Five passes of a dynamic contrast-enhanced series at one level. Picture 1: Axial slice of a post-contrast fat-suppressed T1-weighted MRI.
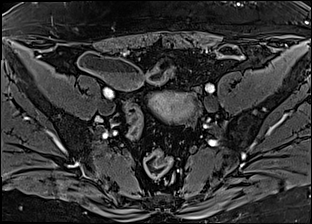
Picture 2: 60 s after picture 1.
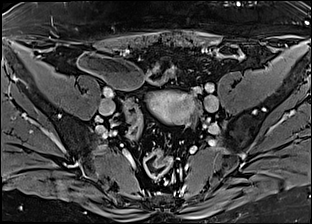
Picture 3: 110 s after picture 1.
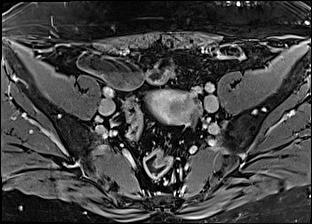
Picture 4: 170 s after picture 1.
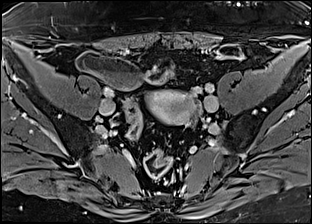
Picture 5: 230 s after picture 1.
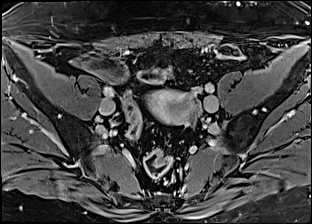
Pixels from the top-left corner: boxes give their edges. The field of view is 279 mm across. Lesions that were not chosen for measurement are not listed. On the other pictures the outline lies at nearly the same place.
The picture shows the uterus, 41 × 31 mm; box (left=146, top=90, right=191, bottom=124).
Compared with picture 1, the uterus has a signal of 1.4× on picture 2, 1.3× on picture 3, 1.3× on picture 4 and 1.3× on picture 5.